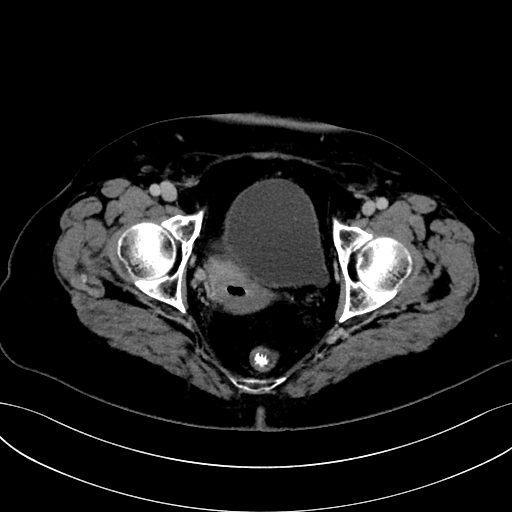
Picture 1: Contrast-enhanced CT (venous phase), axial slice, soft-tissue window (W 300, L 70), mean of 3 thin slices.
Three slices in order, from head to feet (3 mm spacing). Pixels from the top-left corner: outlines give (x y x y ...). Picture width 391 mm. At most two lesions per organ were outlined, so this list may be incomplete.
The picture shows the uterus (wall and tumor together), 6.3 cm in long axis, averaging 15 HU; outline (213 256 228 258 248 278 277 291 278 296 265 308 250 314 237 314 226 310 213 298 203 264).
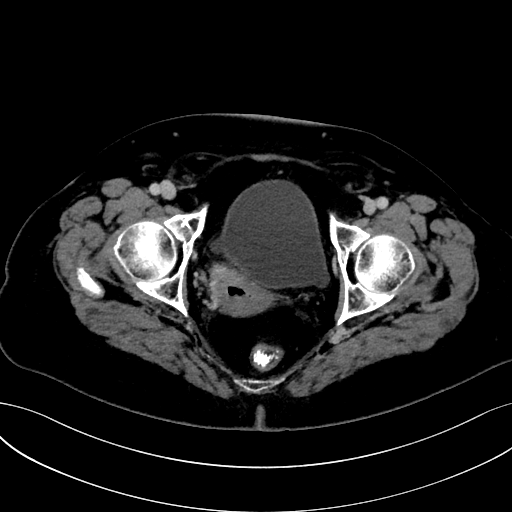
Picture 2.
The uterus (wall and tumor together) is seen (6.0 × 3.3 cm, about 20 HU); outline (215 263 226 265 241 273 253 284 278 293 281 298 264 312 254 316 230 315 218 307 209 278 209 268).
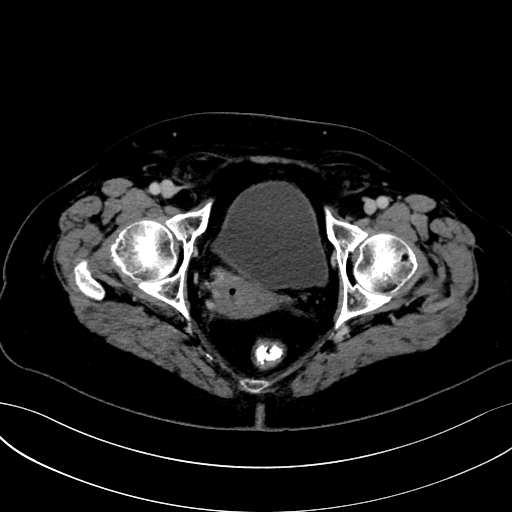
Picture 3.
The picture shows the uterus (wall and tumor together), 6.0 × 3.2 cm, about 35 HU; outline (215 269 223 269 274 295 285 296 286 301 253 318 231 318 216 308 211 286).
The tumor in the uterus proved to be endometrioid endometrial carcinoma.